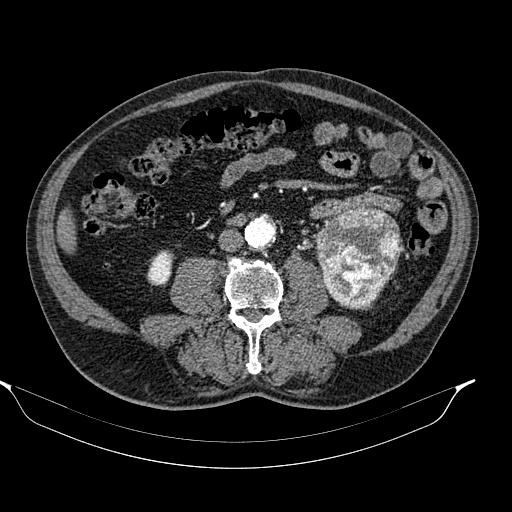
Picture 1: Contrast-enhanced CT (arterial phase), axial slice, soft-tissue window (W 400, L 40).
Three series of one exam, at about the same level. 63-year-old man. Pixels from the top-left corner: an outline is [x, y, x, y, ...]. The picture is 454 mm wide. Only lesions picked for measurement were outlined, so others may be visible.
- Left renal mass: 77 mm in long axis, averaging 85 HU; outline [360, 206, 374, 207, 387, 214, 396, 225, 399, 234, 397, 261, 392, 275, 382, 281, 373, 282, 348, 271, 329, 271, 324, 269, 318, 260, 314, 244, 324, 220]
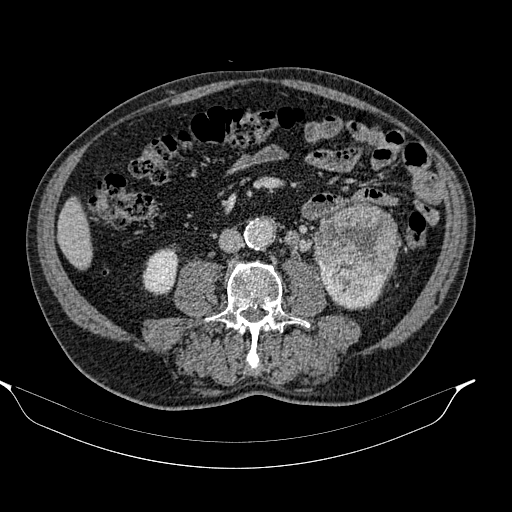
Picture 2: Axial slice of a contrast-enhanced CT (venous phase), soft-tissue window (W 400, L 40).
- Left renal mass: 77 × 68 mm, averaging 60 HU; outline [372, 205, 385, 212, 395, 223, 399, 237, 398, 250, 389, 271, 356, 282, 317, 262, 315, 256, 316, 234, 322, 219, 350, 206]
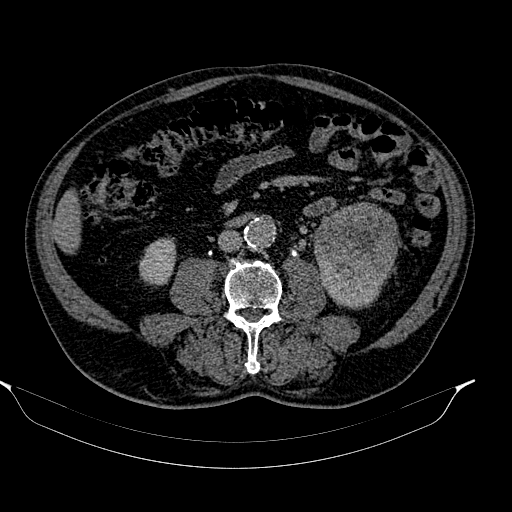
Picture 3: Axial slice of a contrast-enhanced CT, soft-tissue window (W 400, L 90).
- Left renal mass: 76 mm in long axis, averaging 50 HU; outline [358, 203, 379, 204, 391, 216, 398, 234, 394, 265, 389, 272, 349, 279, 320, 261, 315, 250, 314, 236, 325, 217]
Mean attenuation of the left renal mass: 85 HU on picture 1 (arterial phase), 60 HU on picture 2 (venous phase) and 50 HU on picture 3.
The left renal mass proved to be renal cell carcinoma of the clear cell type.